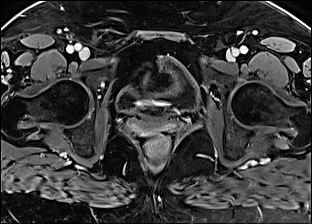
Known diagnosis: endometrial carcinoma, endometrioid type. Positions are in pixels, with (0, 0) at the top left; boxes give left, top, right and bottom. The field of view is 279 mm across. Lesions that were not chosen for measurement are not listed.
The picture shows the edge of the uterus, 17 × 6 mm; <box>142 71 151 88</box>.
Post-contrast fat-suppressed T1-weighted MRI, axial slice.